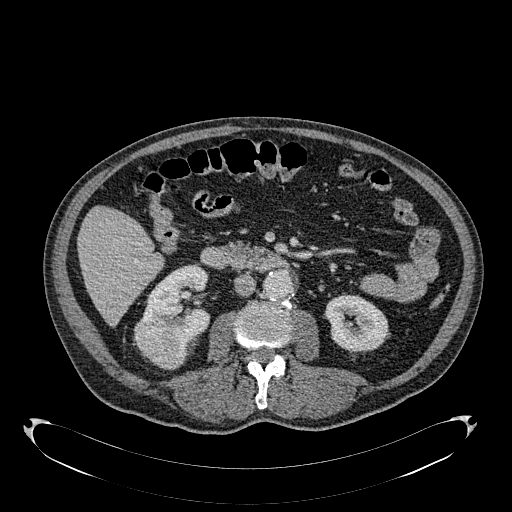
Picture 1: Axial slice of a contrast-enhanced CT (venous phase), soft-tissue window (W 400, L 40).
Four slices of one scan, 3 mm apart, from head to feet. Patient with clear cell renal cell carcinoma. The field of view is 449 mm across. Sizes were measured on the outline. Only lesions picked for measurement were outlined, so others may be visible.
Selected for measurement:
- Right renal mass: 54 × 37 mm, about 100 HU
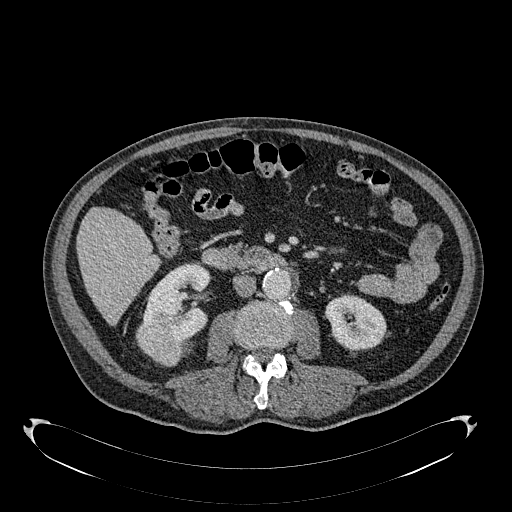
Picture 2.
- Edge of the right renal mass: 46 mm in long axis
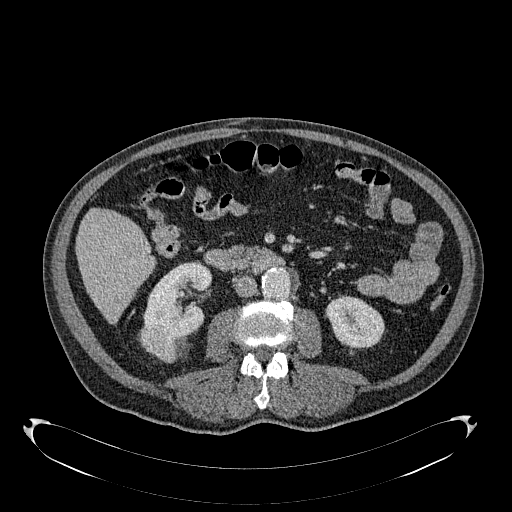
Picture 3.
- Outer part of the right renal mass: 39 × 22 mm
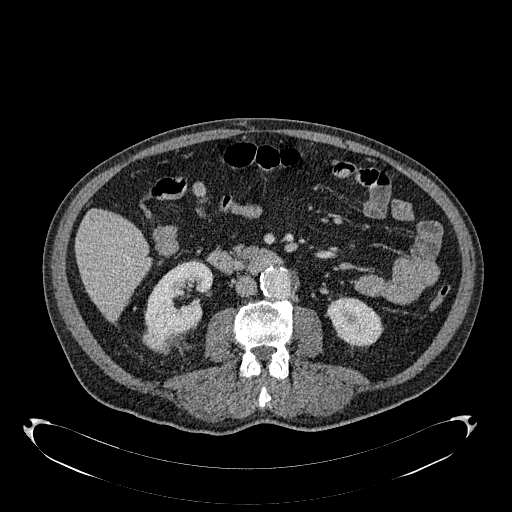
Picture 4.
- Outer part of the right renal mass: 27 × 15 mm